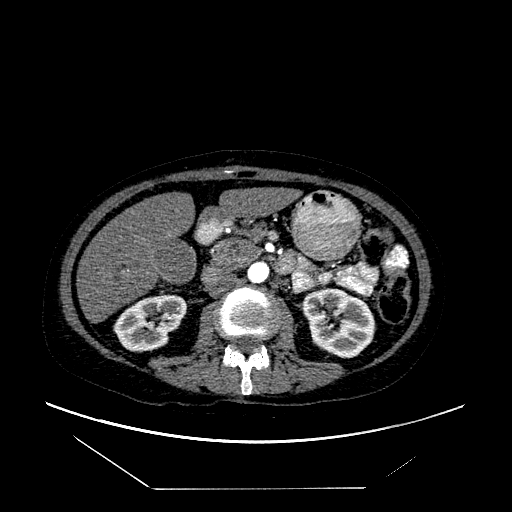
Picture 1: Arterial-phase CT, axial slice, soft-tissue window (W 300, L 70).
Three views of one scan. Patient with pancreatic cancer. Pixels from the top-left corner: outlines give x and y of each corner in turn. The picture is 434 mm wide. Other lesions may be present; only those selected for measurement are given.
FINDINGS: A mass in the pancreas is seen (45 mm in long axis, averaging 60 HU); <outline>233 237 241 237 262 249 262 252 251 262 235 269 221 268 213 264 211 259 211 247 217 242</outline>.
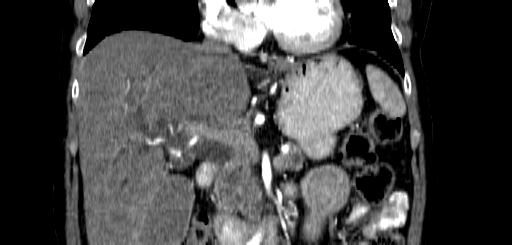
Picture 2: Contrast-enhanced CT (arterial phase), coronal reformat, soft-tissue window (W 300, L 70).
FINDINGS: A mass in the pancreas is seen (58 mm in long axis, averaging 50 HU); <outline>231 159 249 160 250 169 255 172 255 181 260 184 262 195 260 202 264 207 260 220 248 220 240 213 233 214 229 207 211 196 215 193 214 184 226 173 223 168</outline>.
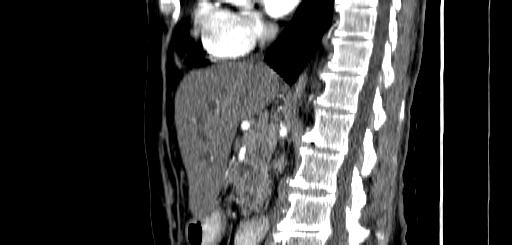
Picture 3: Sagittal reformat of a contrast-enhanced CT (arterial phase), soft-tissue window (W 300, L 70).
FINDINGS: A mass in the pancreas is seen (52 × 40 mm, about 60 HU); <outline>247 159 261 159 266 163 269 194 258 211 245 217 241 211 243 201 238 199 233 190 235 186 225 172 233 168 251 167 242 164</outline>.
Whole mass in the pancreas: 45 × 27 mm across and 52 mm from top to bottom; volume about 28 mL.